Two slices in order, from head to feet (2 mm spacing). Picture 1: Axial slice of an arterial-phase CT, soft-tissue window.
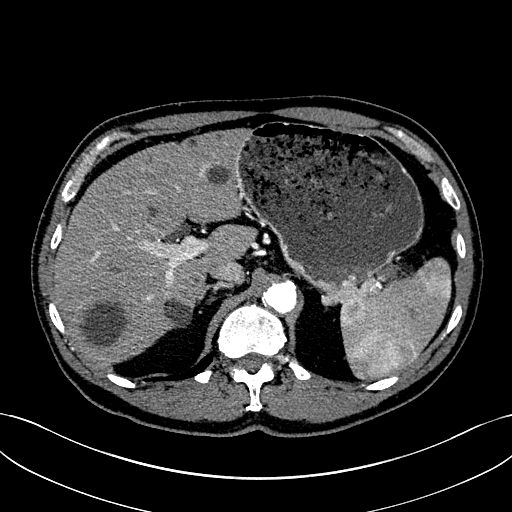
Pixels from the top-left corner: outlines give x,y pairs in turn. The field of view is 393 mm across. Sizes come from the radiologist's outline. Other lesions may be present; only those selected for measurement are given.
Measured lesion: Outer part of the pancreatic tail mass: 24 × 11 mm; outline (403,261,403,266,396,274,383,281,379,279,379,272,383,266,392,262).
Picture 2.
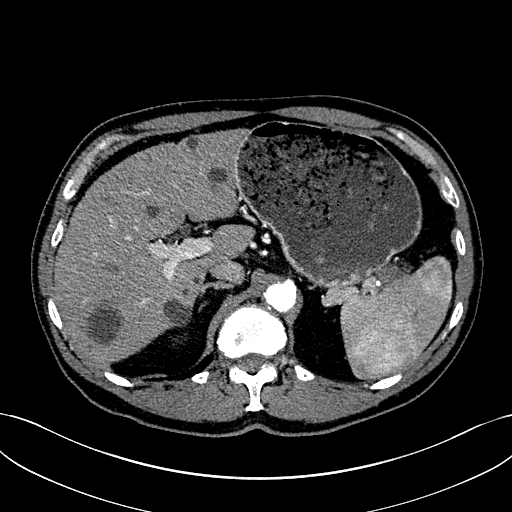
Outer part of the pancreatic tail mass: 25 × 12 mm; outline (398,259,402,259,404,261,404,265,403,268,397,275,384,282,379,280,378,272,383,265).